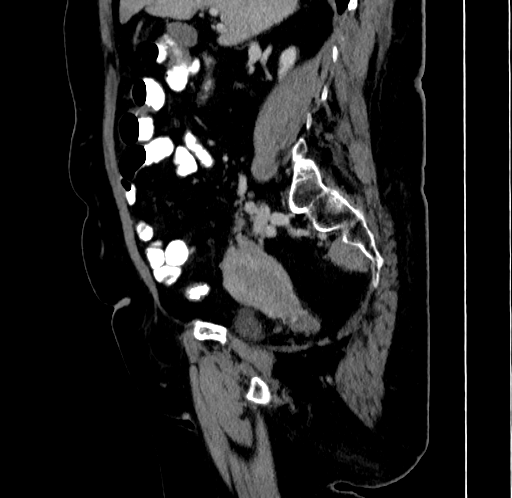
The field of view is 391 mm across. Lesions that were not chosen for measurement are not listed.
FINDINGS: The picture shows the tumor-bearing uterus, 90 × 45 mm, mean 65 HU.
IMPRESSION: Tissue diagnosis of the tumor in the uterus: endometrioid endometrial carcinoma.
Sagittal reformat of a venous-phase CT, soft-tissue window (W 300, L 70).